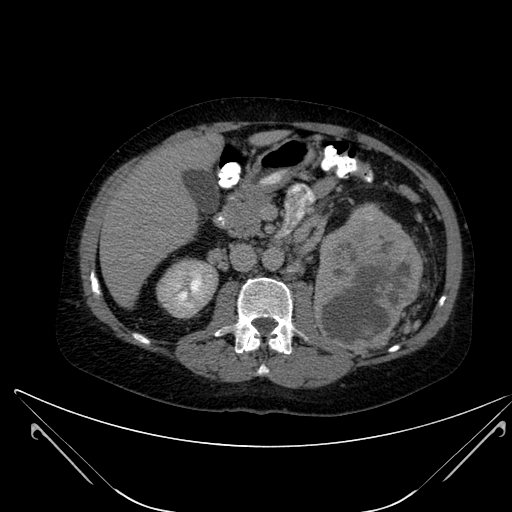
Picture 1: Delayed-phase CT, axial slice, soft-tissue window (W 400, L 90), mean of 3 thin slices.
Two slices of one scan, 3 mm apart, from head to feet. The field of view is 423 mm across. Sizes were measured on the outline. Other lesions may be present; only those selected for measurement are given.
FINDINGS: The picture shows a tumor in the left kidney, 114 mm in long axis, mean 55 HU.
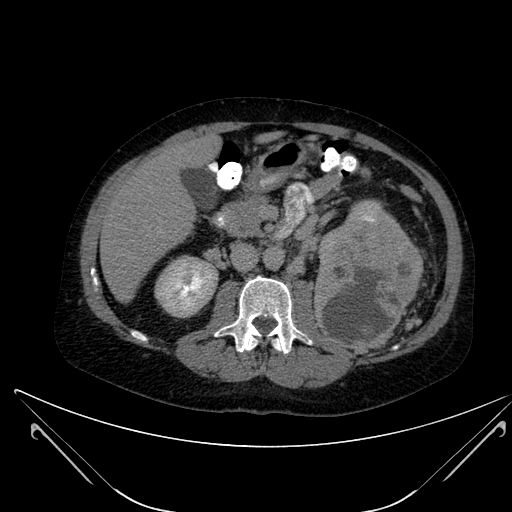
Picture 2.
FINDINGS: The picture shows a tumor in the left kidney, 113 × 82 mm, about 60 HU.
IMPRESSION: Tissue diagnosis of the tumor in the left kidney: clear cell renal cell carcinoma.